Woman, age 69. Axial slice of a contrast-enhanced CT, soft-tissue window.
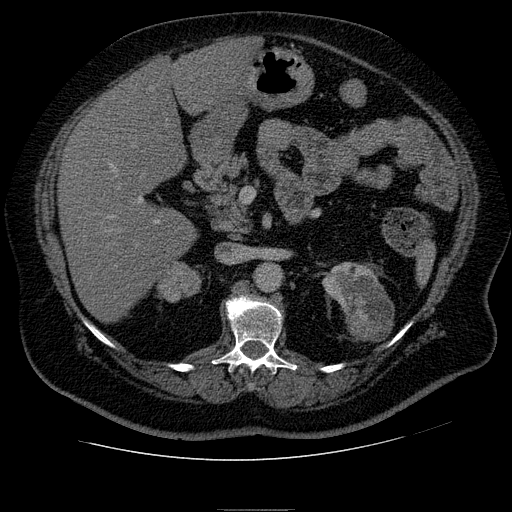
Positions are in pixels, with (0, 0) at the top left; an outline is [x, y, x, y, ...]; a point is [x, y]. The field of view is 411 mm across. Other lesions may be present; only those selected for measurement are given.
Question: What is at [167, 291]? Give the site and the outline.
Answer: Tumor in the right kidney, 3.5 × 3.0 cm; outline [173, 263, 183, 263, 197, 273, 200, 279, 199, 289, 192, 295, 177, 301, 169, 301, 159, 293, 159, 281].
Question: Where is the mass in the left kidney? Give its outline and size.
Answer: Outline [373, 284, 380, 287, 393, 306, 391, 329, 387, 337, 380, 341, 358, 339, 351, 336, 346, 325, 347, 302, 354, 290, 362, 285], 4.8 × 4.0 cm.
Tissue diagnosis of the tumor in the right kidney: clear cell RCC.